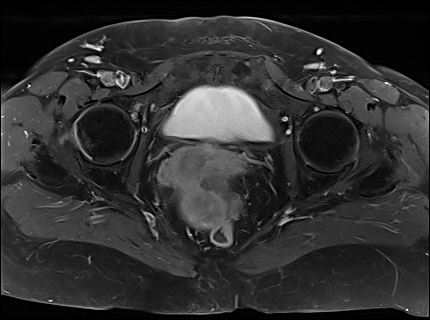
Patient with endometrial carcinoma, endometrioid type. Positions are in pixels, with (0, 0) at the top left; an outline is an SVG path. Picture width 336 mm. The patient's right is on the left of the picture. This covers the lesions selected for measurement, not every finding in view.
[{"finding": "tumor-bearing uterus", "details": "7.4 × 6.8 cm", "outline": "M205 142L241 155L245 161V166L243 172L231 177L229 181L231 188L240 194L242 200V206L237 217L226 218L210 228L203 229L190 226L181 220L176 206L175 191L158 181L157 176L161 161L170 157L176 149Z"}]
Axial slice of a post-contrast fat-suppressed T1-weighted MRI.